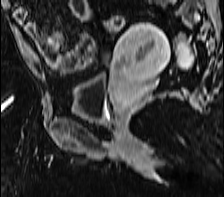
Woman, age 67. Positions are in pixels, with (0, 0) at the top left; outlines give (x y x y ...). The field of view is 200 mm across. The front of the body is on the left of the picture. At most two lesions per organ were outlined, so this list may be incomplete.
- Uterus (wall and tumor together): 7.8 × 4.9 cm; outline (135 22 151 22 166 36 169 59 156 77 135 85 130 93 133 102 122 104 112 97 111 85 108 83 109 66 116 43)
The tumor in the uterus proved to be endometrioid endometrial carcinoma.
Post-contrast fat-suppressed T1-weighted MRI, sagittal reformat.